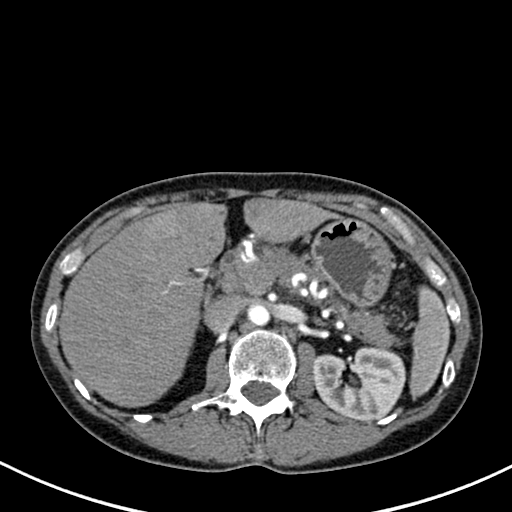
Picture 1: Contrast-enhanced CT, axial slice, soft-tissue window.
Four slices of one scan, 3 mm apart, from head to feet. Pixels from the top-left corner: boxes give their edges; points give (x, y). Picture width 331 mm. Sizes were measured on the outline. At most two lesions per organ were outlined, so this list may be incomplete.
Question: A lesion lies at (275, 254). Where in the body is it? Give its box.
Answer: Outer part of the tumor in the pancreas, 19 mm in long axis; box (left=266, top=249, right=293, bottom=273).
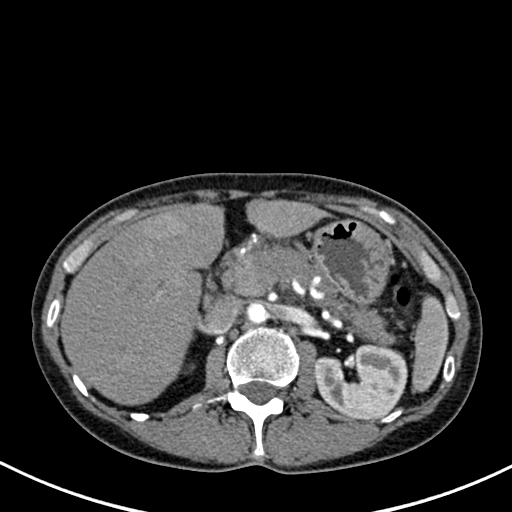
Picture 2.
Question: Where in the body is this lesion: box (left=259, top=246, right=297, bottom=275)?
Answer: Tumor in the pancreas, 26 × 20 mm.
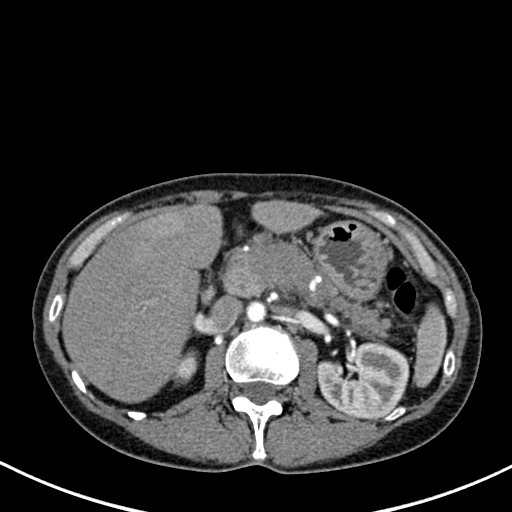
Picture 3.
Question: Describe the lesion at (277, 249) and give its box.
Answer: Tumor in the pancreas, 35 × 29 mm; box (left=251, top=241, right=303, bottom=284).
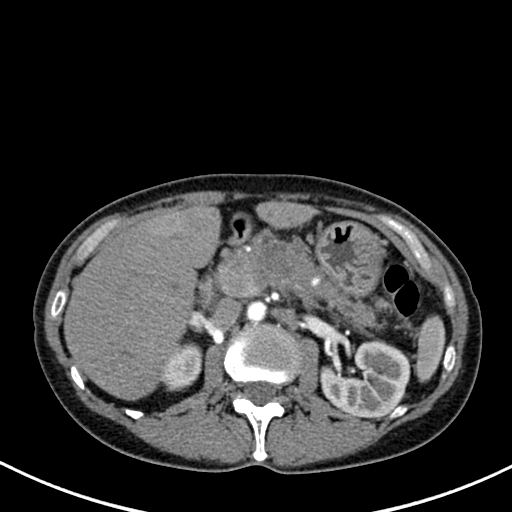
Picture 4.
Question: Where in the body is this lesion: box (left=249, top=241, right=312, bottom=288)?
Answer: Tumor in the pancreas, 42 × 31 mm.
Pathology of the tumor in the pancreas: pancreatic ductal adenocarcinoma.